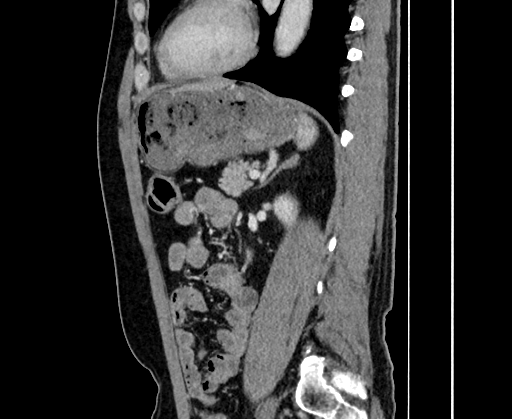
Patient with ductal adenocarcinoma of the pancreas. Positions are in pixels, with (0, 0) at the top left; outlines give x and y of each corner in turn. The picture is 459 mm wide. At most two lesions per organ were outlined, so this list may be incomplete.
- Left adrenal mass: 34 × 12 mm, averaging 50 HU; <outline>298 155 301 156 296 165 296 167 294 169 291 169 289 167 282 168 279 173 276 174 275 176 270 176 274 169 284 160 289 158 290 156</outline>
Sagittal reformat of a contrast-enhanced CT, soft-tissue window (W 350, L 50).